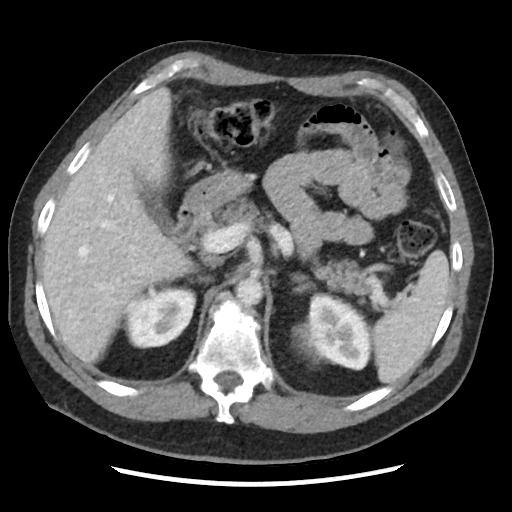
Picture 1: Contrast-enhanced CT (venous phase), axial slice, soft-tissue window (W 400, L 40).
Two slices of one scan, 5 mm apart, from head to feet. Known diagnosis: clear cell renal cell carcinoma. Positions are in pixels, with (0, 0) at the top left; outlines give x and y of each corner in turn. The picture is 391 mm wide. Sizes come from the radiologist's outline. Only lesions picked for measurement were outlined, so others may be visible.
[{"finding": "edge of the mass in the left kidney", "details": "38 × 19 mm", "outline": "<outline>301 322 309 323 319 352 320 360 315 369 306 366 295 355 291 346 291 329 293 325</outline>"}]
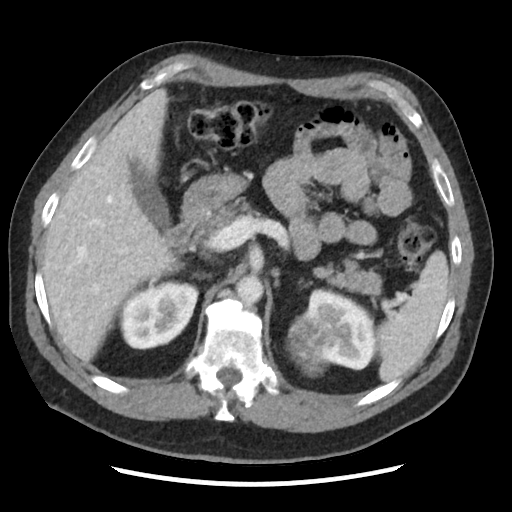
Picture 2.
[{"finding": "mass in the left kidney", "details": "48 × 37 mm", "outline": "<outline>299 316 319 318 331 327 332 338 326 354 326 367 318 376 305 375 287 350 288 329 292 320</outline>"}]